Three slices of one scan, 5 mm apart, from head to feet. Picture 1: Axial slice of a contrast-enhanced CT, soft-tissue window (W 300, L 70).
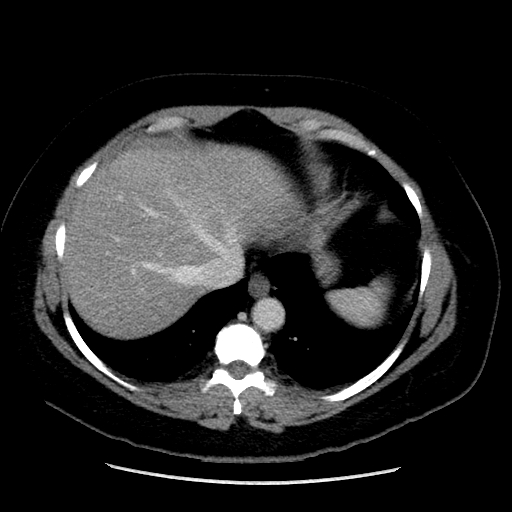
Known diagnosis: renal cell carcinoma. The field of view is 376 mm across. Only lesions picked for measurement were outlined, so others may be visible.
The outer part of the mass in the liver is seen (1.5 cm in long axis).
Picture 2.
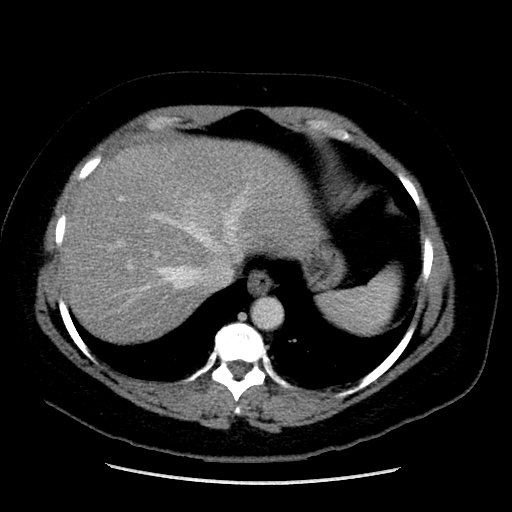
Outer part of the mass in the liver: 2.4 × 1.6 cm.
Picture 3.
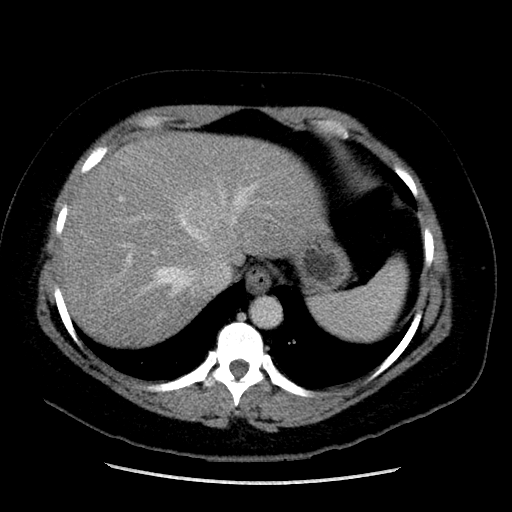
A mass in the liver is seen (3.7 × 3.2 cm, averaging 105 HU).